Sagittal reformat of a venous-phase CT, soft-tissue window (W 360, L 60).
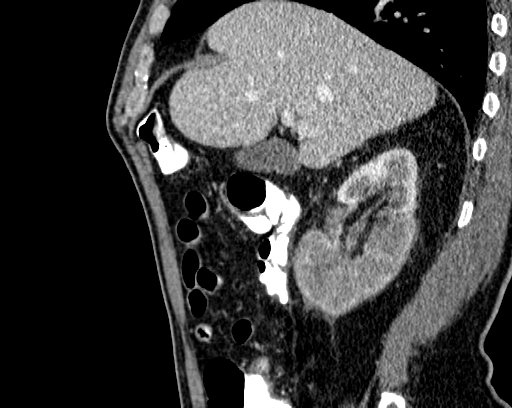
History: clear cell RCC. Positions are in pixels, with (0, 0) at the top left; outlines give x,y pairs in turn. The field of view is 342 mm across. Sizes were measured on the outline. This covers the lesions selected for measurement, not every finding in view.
The picture shows the region outlined for the tumor in the right kidney, 90 mm in long axis, about 80 HU; outline (330,208,345,208,352,211,343,221,337,245,338,254,345,255,350,259,362,256,366,241,377,227,375,216,388,212,405,214,414,223,412,240,399,272,378,291,377,294,337,317,325,317,307,304,297,286,294,271,295,253,299,241,307,230,323,227,325,216,329,213).